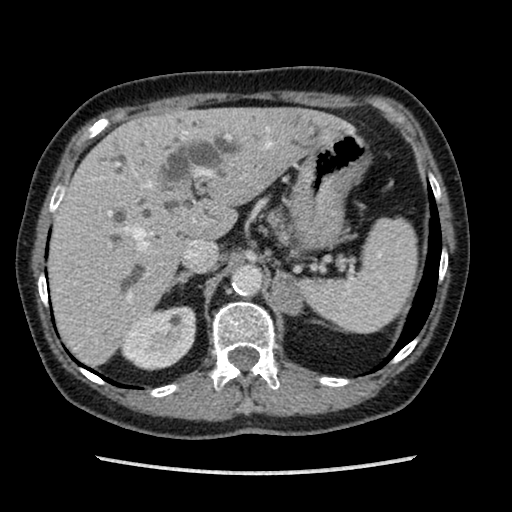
Picture 1: Axial slice of a CT, soft-tissue window (W 400, L 50).
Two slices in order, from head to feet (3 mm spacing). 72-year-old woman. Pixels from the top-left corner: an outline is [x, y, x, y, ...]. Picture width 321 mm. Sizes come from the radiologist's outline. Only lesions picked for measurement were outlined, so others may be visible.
FINDINGS: Left adrenal mass: 2.6 × 1.9 cm, about 65 HU; outline [283, 275, 289, 275, 295, 279, 300, 287, 303, 296, 303, 303, 295, 314, 290, 314, 276, 308, 272, 300, 275, 282, 278, 277].
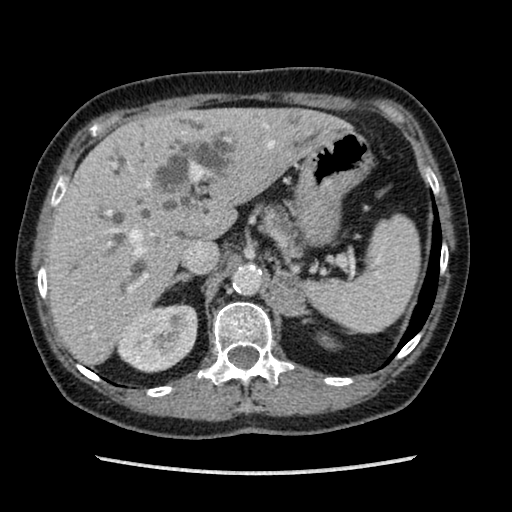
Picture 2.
FINDINGS: Left adrenal mass: 2.8 cm in long axis, mean 70 HU; outline [283, 273, 296, 276, 305, 293, 305, 303, 300, 313, 296, 315, 280, 313, 275, 308, 271, 299, 273, 281, 276, 276].